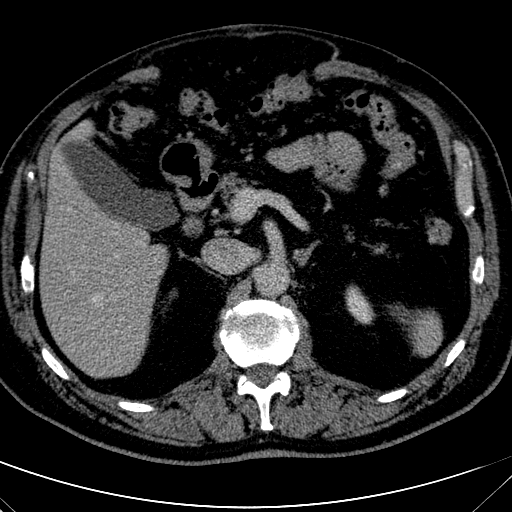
Picture 1: Axial slice of a contrast-enhanced CT (venous phase), soft-tissue window (W 300, L 70), mean of 3 thin slices.
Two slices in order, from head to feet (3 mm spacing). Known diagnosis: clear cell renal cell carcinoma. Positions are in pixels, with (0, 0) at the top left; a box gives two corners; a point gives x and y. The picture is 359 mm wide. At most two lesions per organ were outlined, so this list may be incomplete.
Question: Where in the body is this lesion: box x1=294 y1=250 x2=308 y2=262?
Answer: Left adrenal lesion, 11 × 10 mm, averaging 40 HU.
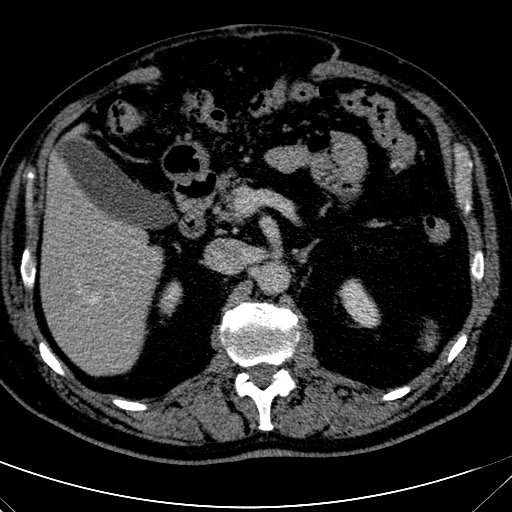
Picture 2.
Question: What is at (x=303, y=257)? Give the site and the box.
Answer: Outer part of the left adrenal lesion, 8 × 6 mm; box x1=296 y1=252 x2=306 y2=259.